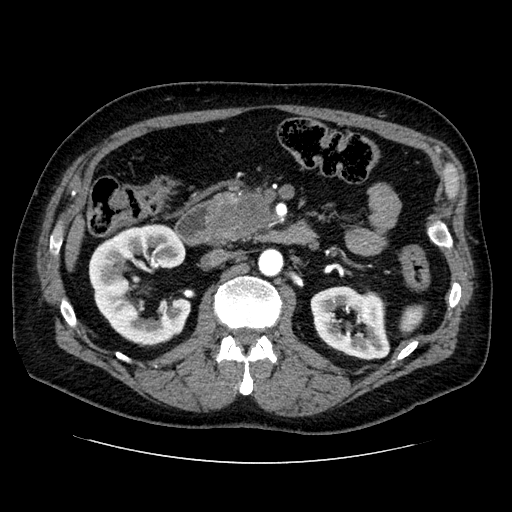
Contrast-enhanced CT (arterial phase), axial slice, soft-tissue window (W 350, L 50).
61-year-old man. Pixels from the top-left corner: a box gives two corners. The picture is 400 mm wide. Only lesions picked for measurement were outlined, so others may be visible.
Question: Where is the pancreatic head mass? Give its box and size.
Answer: Box x1=214 y1=193 x2=272 y2=234, 47 × 30 mm, mean 45 HU.
The pancreatic head mass proved to be ductal adenocarcinoma of the pancreas.